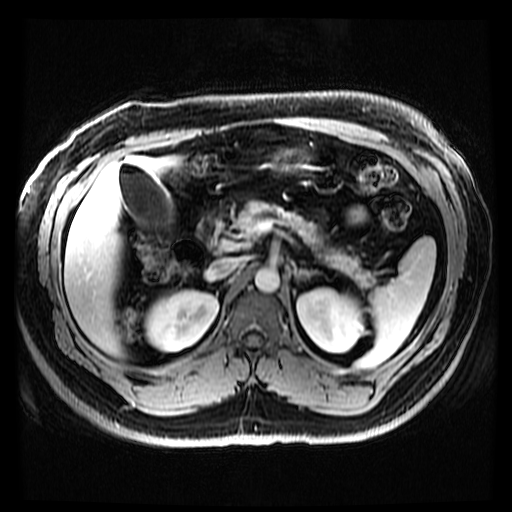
Axial slice of a post-contrast fat-suppressed T1-weighted MRI.
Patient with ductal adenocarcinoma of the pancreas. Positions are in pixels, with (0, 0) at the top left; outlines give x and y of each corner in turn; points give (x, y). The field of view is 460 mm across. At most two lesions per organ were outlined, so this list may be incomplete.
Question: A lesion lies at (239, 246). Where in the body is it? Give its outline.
Answer: Retroperitoneal lymph node, 10 mm in short axis; <outline>220 239 225 239 235 242 248 242 250 243 250 246 248 248 226 250 221 248 218 243 218 240</outline>.